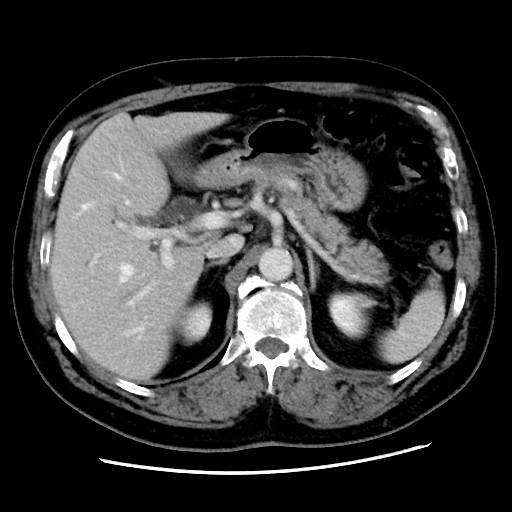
Picture 1: Contrast-enhanced CT, axial slice, soft-tissue window.
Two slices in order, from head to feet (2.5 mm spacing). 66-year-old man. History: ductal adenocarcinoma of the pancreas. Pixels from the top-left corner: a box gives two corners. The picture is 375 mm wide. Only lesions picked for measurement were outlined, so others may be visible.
- Perihepatic lymph node: 1.0 × 0.6 cm; box x1=239 y1=224 x2=252 y2=233
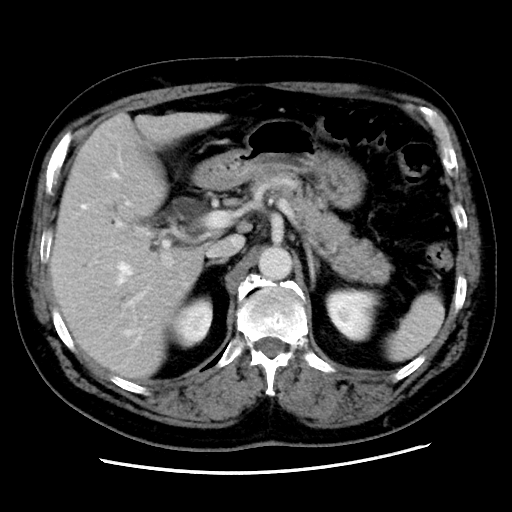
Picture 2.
- Perihepatic lymph node: 0.8 cm in short axis; box x1=237 y1=221 x2=252 y2=233